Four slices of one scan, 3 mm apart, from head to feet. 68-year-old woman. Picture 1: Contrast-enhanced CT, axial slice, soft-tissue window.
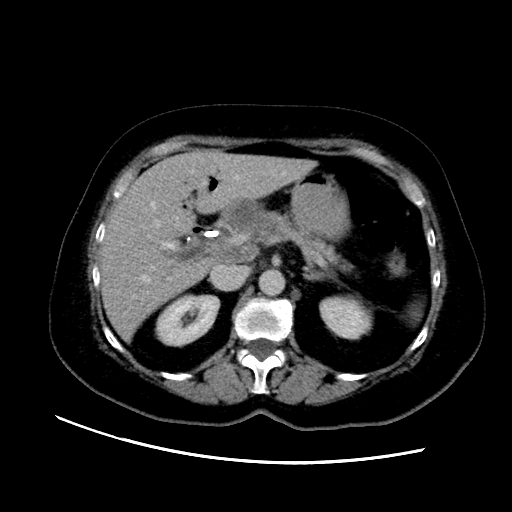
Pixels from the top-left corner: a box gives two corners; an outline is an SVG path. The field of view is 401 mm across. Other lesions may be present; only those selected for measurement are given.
Peripancreatic lymph node: 28 mm in short axis; outline M234 198L254 200L273 214L275 224L266 234L242 233L232 227L224 218L223 210L225 204Z.
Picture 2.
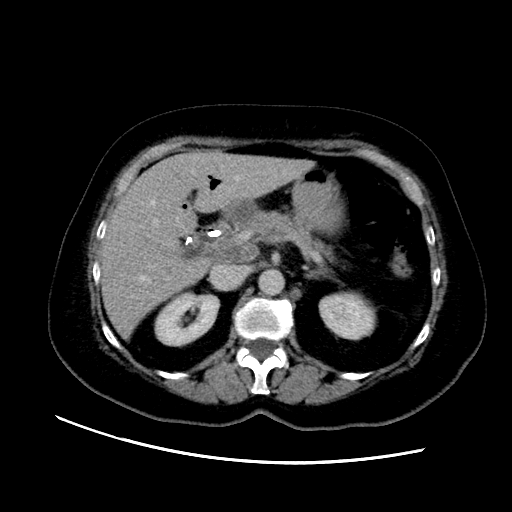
A peripancreatic lymph node is seen (34 × 26 mm); outline M234 197H248L258 208L263 216V221L260 226L254 229L238 228L231 225L225 217L223 208L225 202Z.
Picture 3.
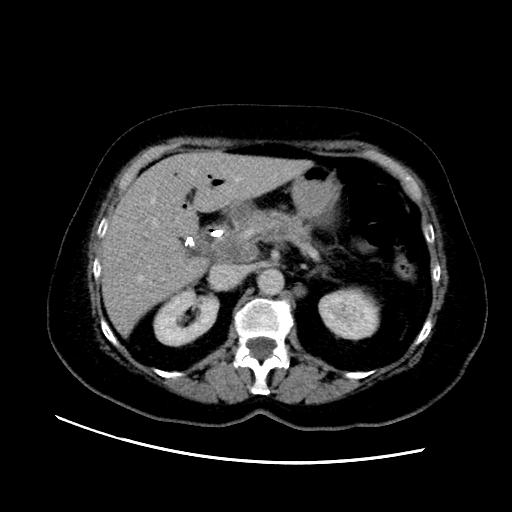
The picture shows the outer part of the pancreatic lesion, 10 mm in long axis; box x1=230 y1=230 x2=242 y2=238. Peripancreatic lymph node: 22 mm in short axis; outline M238 199L250 200L254 205L256 212L254 223L246 227L238 226L232 223L226 213V208L229 202Z.
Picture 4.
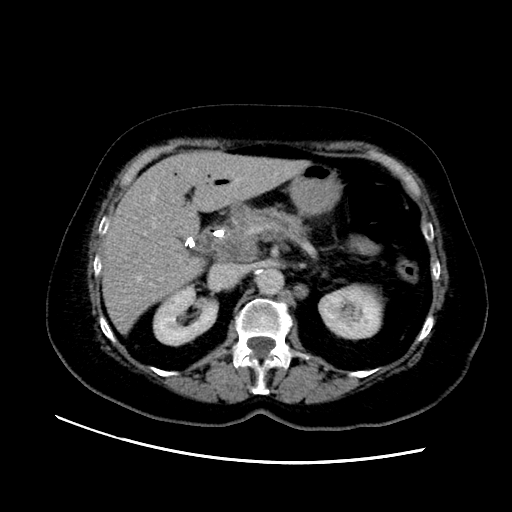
Pancreatic lesion: 18 × 13 mm; outline M238 225L246 226L248 231L247 238L241 241L231 240L227 236V231Z. The picture shows the edge of the peripancreatic lymph node, 14 mm in short axis; outline M235 202L243 203L248 208L247 216L242 221L233 219L230 215L231 204Z.